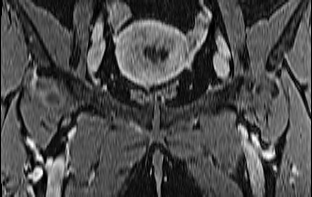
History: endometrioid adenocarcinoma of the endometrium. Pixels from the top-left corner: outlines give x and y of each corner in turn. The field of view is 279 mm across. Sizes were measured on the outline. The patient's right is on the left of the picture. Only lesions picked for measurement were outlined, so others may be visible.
- Uterus (wall and tumor together): 77 × 60 mm; <outline>153 18 174 25 193 43 192 46 197 48 192 50 194 57 169 82 136 84 122 73 117 63 112 36 135 20</outline>
Post-contrast fat-suppressed T1-weighted MRI, coronal reformat.